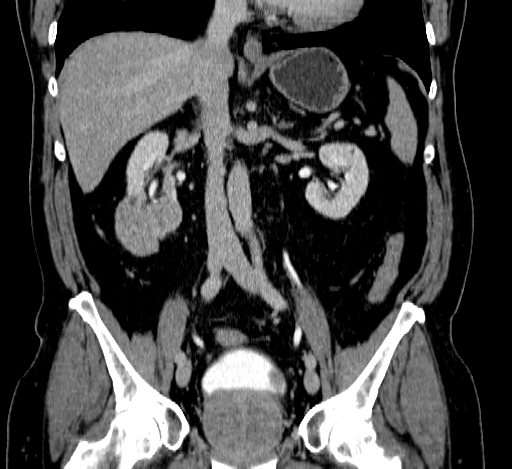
TECHNIQUE: Delayed-phase CT, coronal reformat, soft-tissue window (W 300, L 70).
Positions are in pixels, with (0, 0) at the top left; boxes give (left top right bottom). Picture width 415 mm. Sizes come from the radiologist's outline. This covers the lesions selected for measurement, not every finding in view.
FINDINGS: A tumor in the right kidney is seen (5.9 cm in long axis, mean 85 HU); box (115 190 182 256).
IMPRESSION: The tumor in the right kidney proved to be renal cell carcinoma of the clear cell type.